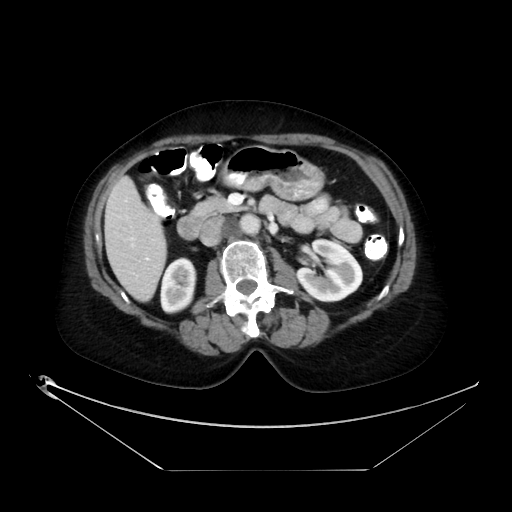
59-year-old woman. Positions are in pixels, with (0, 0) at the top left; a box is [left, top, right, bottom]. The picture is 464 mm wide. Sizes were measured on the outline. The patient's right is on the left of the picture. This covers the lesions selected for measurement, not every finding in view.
- Retroperitoneal lymph node: 2.3 × 2.0 cm, averaging 20 HU; box [221, 216, 242, 238]
Axial slice of a contrast-enhanced CT, soft-tissue window (W 350, L 50).